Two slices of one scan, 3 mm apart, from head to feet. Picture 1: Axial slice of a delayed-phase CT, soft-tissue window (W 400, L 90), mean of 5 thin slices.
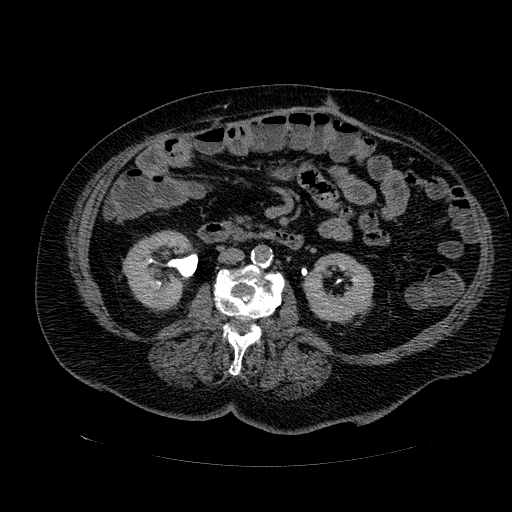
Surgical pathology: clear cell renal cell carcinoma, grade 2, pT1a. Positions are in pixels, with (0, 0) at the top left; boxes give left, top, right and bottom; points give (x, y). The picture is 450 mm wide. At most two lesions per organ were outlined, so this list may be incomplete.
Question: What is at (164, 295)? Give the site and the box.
Answer: Edge of the mass in the right kidney, 21 mm in long axis; <box>152 288 167 311</box>.
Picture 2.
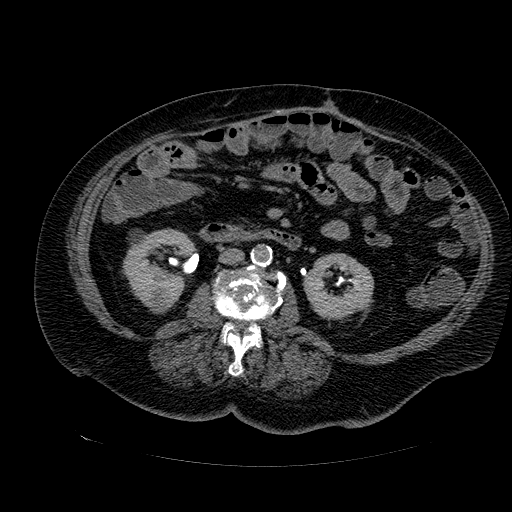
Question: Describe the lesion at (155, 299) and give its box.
Answer: Mass in the right kidney, 28 × 21 mm, mean 75 HU; <box>147 284 171 313</box>.